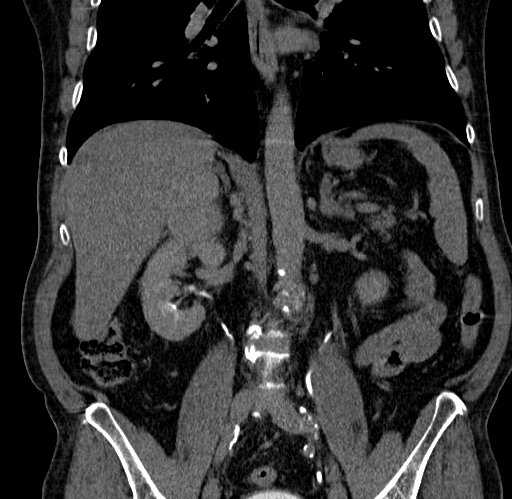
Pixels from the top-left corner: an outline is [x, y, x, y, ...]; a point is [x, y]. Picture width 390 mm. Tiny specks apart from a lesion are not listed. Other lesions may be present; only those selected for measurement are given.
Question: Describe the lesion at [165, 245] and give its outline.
Answer: Outer part of the mass in the right kidney, 22 mm in long axis; outline [168, 240, 185, 244, 186, 248, 185, 250, 158, 250].
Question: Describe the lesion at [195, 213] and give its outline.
Answer: Right renal mass (part 1 of 2), 52 × 45 mm; outline [189, 176, 216, 176, 220, 180, 221, 224, 217, 233, 194, 234, 166, 221, 168, 217, 165, 210, 170, 208, 167, 206].
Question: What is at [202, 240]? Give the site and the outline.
Answer: Right renal mass (part 2 of 2), 12 mm in long axis; outline [193, 239, 208, 239, 205, 240, 203, 241, 200, 241, 198, 239].
The right renal mass proved to be renal cell carcinoma of the clear cell type.
Delayed-phase CT, coronal reformat, soft-tissue window (W 450, L 110).